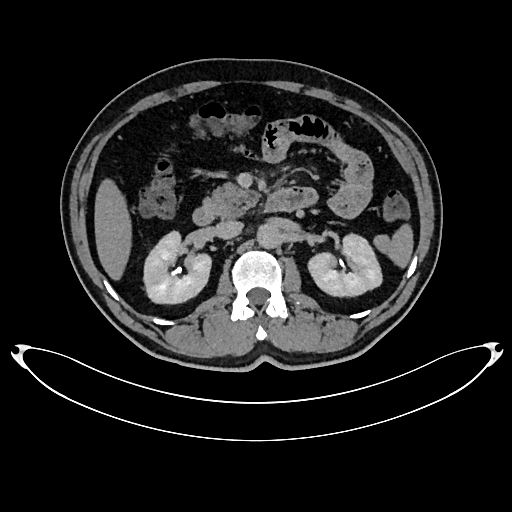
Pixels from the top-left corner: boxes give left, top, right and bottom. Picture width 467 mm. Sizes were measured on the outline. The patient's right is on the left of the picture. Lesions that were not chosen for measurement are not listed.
- Edge of the tumor in the right kidney: 1.7 cm in long axis; <box>147 271 163 284</box>
Delayed-phase CT, axial slice, soft-tissue window (W 350, L 50).